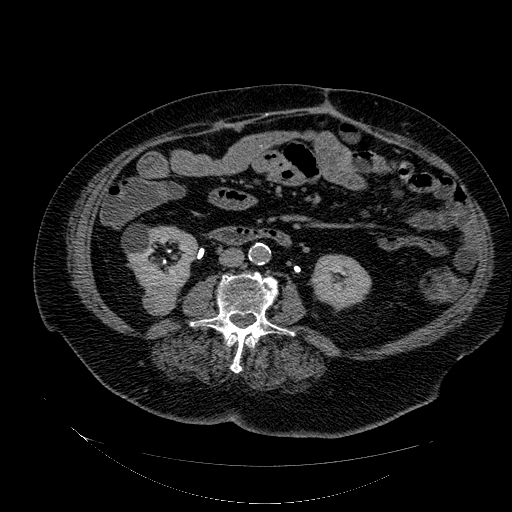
Contrast-enhanced CT (delayed phase), axial slice, soft-tissue window, mean of 5 thin slices.
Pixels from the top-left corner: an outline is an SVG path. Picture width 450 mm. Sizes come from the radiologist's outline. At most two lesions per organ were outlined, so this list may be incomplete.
[{"finding": "tumor in the right kidney", "details": "32 mm in long axis", "outline": "M164 282L173 286L175 290L176 300L173 308L170 312L161 315L148 312L143 304V297L149 286L155 283Z"}]
Pathology of the tumor in the right kidney: clear cell RCC.